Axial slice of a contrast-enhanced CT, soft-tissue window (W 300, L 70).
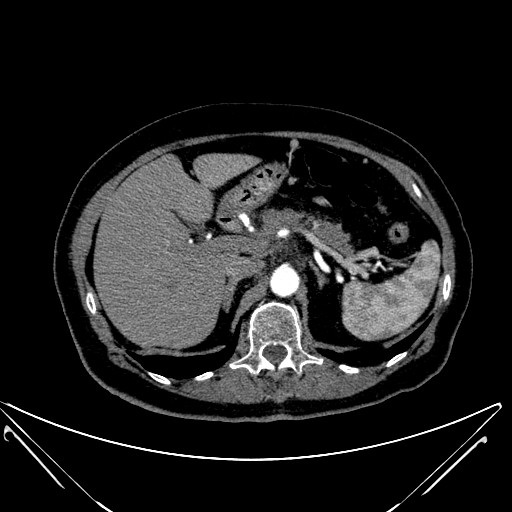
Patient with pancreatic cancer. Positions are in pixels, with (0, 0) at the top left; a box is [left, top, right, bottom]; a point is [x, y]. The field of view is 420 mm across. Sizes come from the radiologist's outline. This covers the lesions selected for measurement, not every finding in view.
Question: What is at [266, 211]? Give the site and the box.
Answer: Region outlined for the mass in the pancreas; box [264, 209, 274, 218].